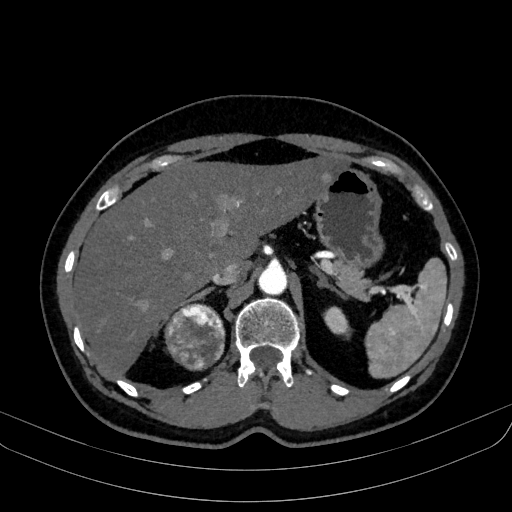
Picture 1: Axial slice of a contrast-enhanced CT (arterial phase), soft-tissue window (W 400, L 90).
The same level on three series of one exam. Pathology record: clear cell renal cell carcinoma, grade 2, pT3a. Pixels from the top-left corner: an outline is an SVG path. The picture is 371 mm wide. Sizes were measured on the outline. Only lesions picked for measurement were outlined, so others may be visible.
FINDINGS: Right renal mass: 50 × 43 mm, about 85 HU; outline M199 303L210 306L218 314L224 330V344L215 364L195 371L185 368L170 356L165 344V334L170 319L177 310L189 304Z.
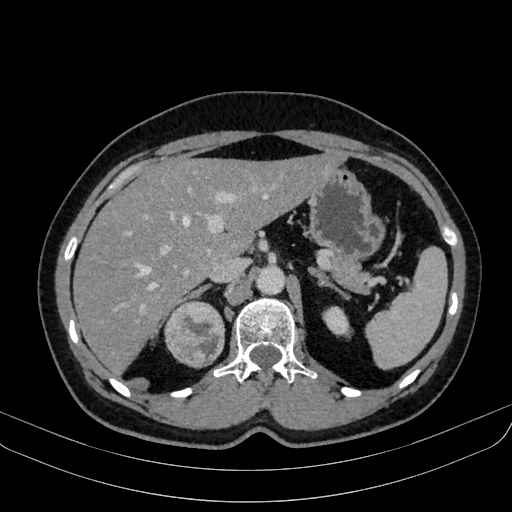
Picture 2: Venous-phase CT, axial slice, soft-tissue window (W 350, L 50).
FINDINGS: Right renal mass: 49 × 44 mm, averaging 75 HU; outline M192 301L208 303L215 307L224 330L219 354L208 365L198 367L187 365L175 358L165 339V327L171 314L181 305Z.
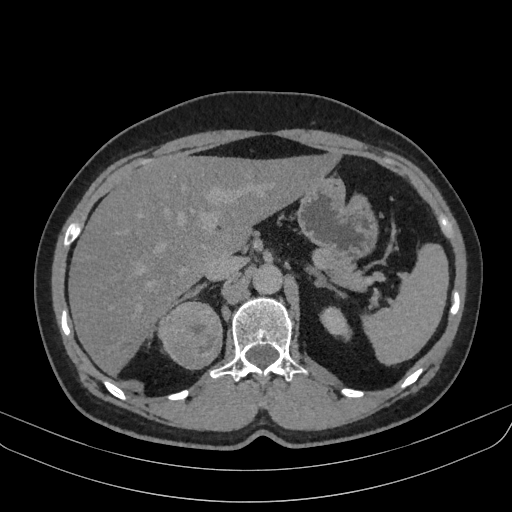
Picture 3: Axial slice of a delayed-phase CT, soft-tissue window (W 400, L 50).
FINDINGS: Right renal mass: 50 × 45 mm, about 60 HU; outline M192 301L210 306L222 330L221 346L216 356L207 365L194 369L177 363L166 353L161 335L166 314L175 307Z.
The right renal mass measures 85 HU on picture 1 (arterial phase), 75 HU on picture 2 (venous phase) and 60 HU on picture 3 (delayed phase).